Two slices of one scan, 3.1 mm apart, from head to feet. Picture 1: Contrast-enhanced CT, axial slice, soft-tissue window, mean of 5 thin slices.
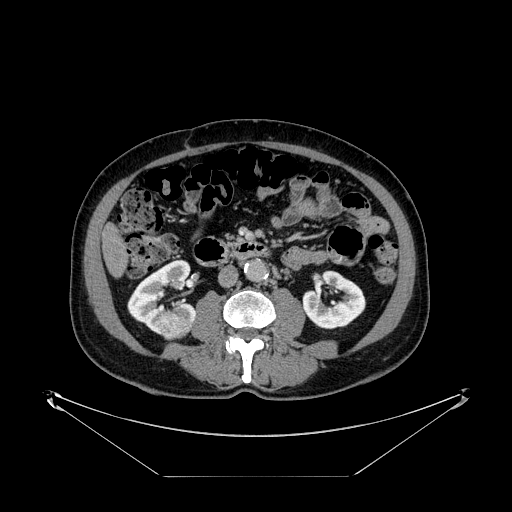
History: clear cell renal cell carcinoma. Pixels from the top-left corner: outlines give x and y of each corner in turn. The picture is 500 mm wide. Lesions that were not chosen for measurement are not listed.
- Tumor in the right kidney: 3.7 × 2.7 cm; <outline>171 312 189 320 190 327 182 337 168 339 155 332 153 325 161 313</outline>
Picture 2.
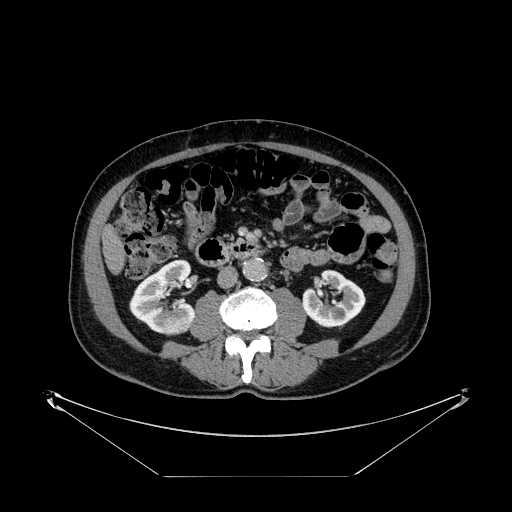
- Outer part of the tumor in the right kidney: 2.6 cm in long axis; <outline>182 317 187 318 189 321 190 324 189 328 181 333 167 333 164 329 164 323 166 320 172 318</outline>